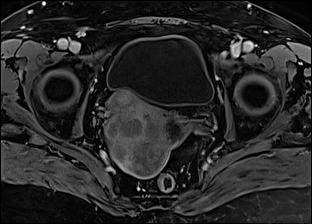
Picture 1: Post-contrast fat-suppressed T1-weighted MRI, axial slice.
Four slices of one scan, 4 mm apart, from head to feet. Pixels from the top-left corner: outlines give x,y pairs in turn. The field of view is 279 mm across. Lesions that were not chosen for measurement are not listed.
Uterus (wall and tumor together): 8.4 × 7.4 cm; outline (126,89,150,105,169,111,175,109,185,117,189,133,177,148,171,150,163,169,151,178,141,179,124,172,110,156,104,134,105,106,108,97,118,90).
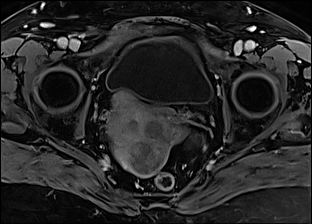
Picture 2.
Uterus (wall and tumor together): 8.2 × 6.8 cm; outline (128,92,142,102,172,108,181,118,183,136,171,148,161,170,152,176,141,177,131,173,114,156,107,130,114,93).
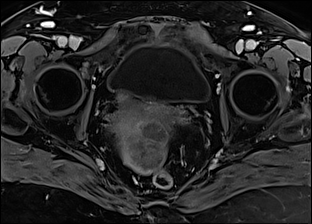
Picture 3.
The picture shows the uterus (wall and tumor together), 7.5 × 6.3 cm; outline (122,96,170,105,179,113,179,123,169,142,165,160,159,170,151,174,130,170,123,161,113,137,113,115,117,100).
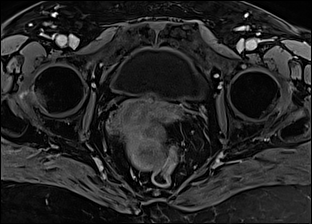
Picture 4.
Uterus (wall and tumor together): 7.1 × 5.7 cm; outline (154,93,163,101,180,105,183,112,177,121,162,124,166,138,164,163,155,169,139,170,127,156,124,142,114,126,114,118,120,102).
The tumor in the uterus proved to be endometrioid adenocarcinoma of the endometrium.